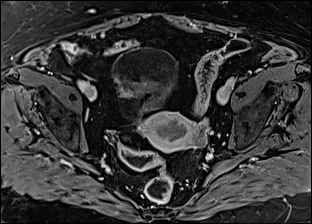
Picture 1: Post-contrast fat-suppressed T1-weighted MRI, axial slice. 279 mm wide.
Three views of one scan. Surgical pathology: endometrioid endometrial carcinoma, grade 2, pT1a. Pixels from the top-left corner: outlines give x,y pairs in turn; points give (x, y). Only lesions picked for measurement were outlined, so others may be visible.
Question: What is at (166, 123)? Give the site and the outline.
Answer: Uterus (wall and tumor together), 5.0 cm in long axis; outline (176,112,196,123,197,134,190,147,163,152,151,145,144,133,143,122,155,113).
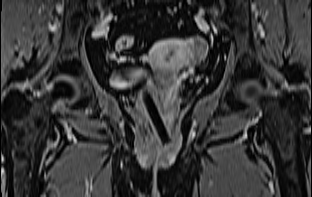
Picture 2: Coronal reformat of a post-contrast fat-suppressed T1-weighted MRI. 279 mm wide.
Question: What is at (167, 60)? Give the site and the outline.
Answer: Uterus (wall and tumor together), 5.4 × 3.7 cm; outline (175,36,179,39,185,40,188,46,194,50,194,55,180,69,171,90,172,93,157,93,156,83,153,80,153,68,145,59,149,53,148,50,151,48,154,43).
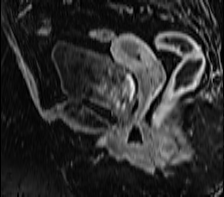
Picture 3: Sagittal reformat of a post-contrast fat-suppressed T1-weighted MRI. 200 mm wide.
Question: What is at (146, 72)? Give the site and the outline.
Answer: Uterus (wall and tumor together), 6.1 cm in long axis; outline (120,34,139,36,161,63,160,73,164,77,154,93,138,93,134,74,113,59,111,43).
Over the whole scan the uterus (wall and tumor together) measures 5.0 × 3.7 × 5.4 cm (long axis, short axis, height), about 42 mL.